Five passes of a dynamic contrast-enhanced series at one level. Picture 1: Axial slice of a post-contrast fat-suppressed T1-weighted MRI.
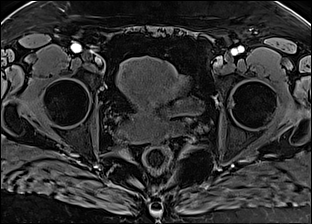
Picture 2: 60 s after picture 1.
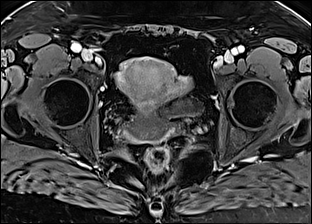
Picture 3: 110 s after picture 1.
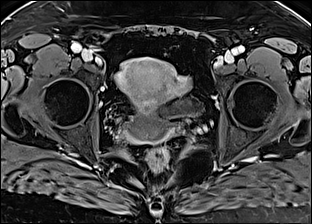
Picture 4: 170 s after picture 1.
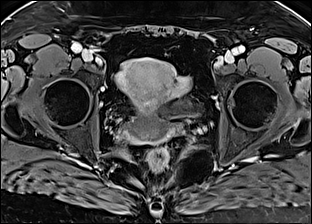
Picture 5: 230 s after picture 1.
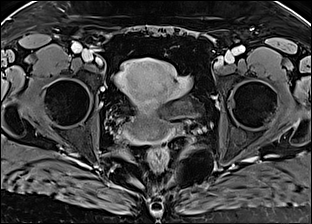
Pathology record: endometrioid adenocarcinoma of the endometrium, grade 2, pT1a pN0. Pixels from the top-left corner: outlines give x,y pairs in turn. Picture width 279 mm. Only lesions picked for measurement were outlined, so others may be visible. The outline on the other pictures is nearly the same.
The picture shows the uterus with the tumor inside it, 78 mm in long axis; outline (144,57,152,57,174,66,179,86,176,95,160,103,156,109,159,118,170,125,169,134,162,139,151,141,134,140,127,136,125,128,136,116,138,109,117,87,114,80,122,62).
Signal of the uterus with the tumor inside it, relative to picture 1: 1.7× on picture 2, 1.8× on picture 3, 1.9× on picture 4 and 1.9× on picture 5.